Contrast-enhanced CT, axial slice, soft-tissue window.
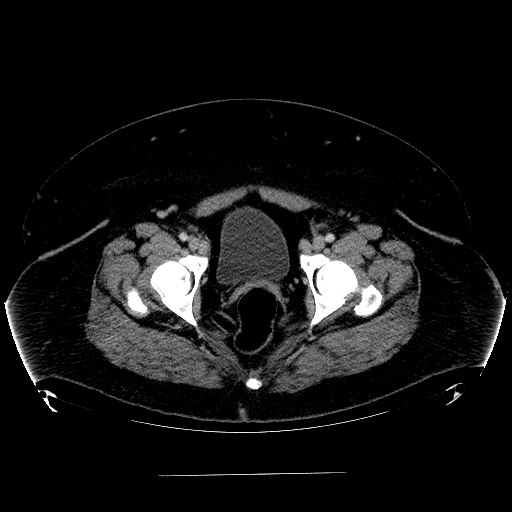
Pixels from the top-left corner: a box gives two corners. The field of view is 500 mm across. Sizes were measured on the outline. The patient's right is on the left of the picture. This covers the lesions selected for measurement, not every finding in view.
- Right pelvic lymph node: 1.3 cm in short axis; box x1=197 y1=239 x2=210 y2=254
- Left pelvic lymph node: 1.6 × 1.2 cm; box x1=299 y1=238 x2=311 y2=252